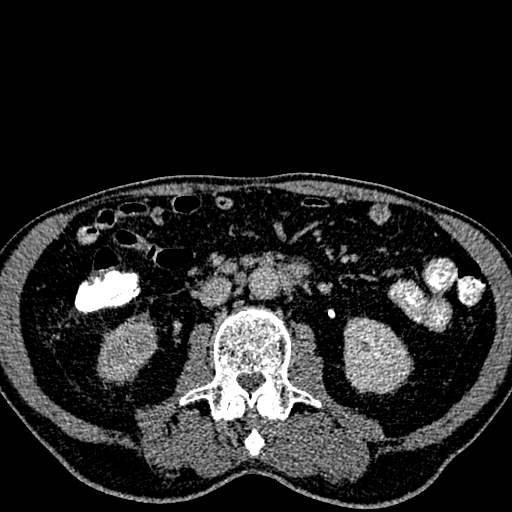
Contrast-enhanced CT (delayed phase), axial slice, soft-tissue window (W 300, L 70).
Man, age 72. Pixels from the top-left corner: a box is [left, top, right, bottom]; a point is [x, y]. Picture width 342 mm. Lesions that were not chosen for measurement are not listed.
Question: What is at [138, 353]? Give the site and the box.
Answer: Outer part of the outlined region in the right kidney, 5.2 × 3.2 cm; box [96, 314, 156, 382].
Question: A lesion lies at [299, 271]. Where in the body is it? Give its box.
Answer: Para-aortic lymph node, 1.4 cm in short axis; box [287, 260, 310, 279].